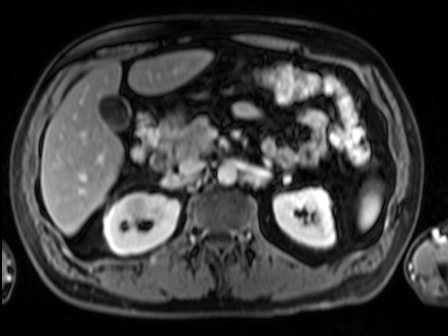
Axial slice of a post-contrast fat-suppressed T1-weighted MRI.
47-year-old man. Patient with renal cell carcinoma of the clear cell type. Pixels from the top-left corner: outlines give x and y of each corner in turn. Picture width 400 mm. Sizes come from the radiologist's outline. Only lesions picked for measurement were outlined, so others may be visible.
The picture shows the edge of the mass in the right kidney, 2.9 × 2.1 cm; <outline>133 193 143 193 150 198 151 206 146 213 137 216 127 216 123 214 120 206 122 200 125 196</outline>.